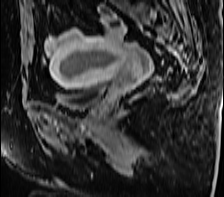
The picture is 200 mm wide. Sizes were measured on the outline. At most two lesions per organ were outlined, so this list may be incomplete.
FINDINGS: Uterus (wall and tumor together): 84 × 46 mm.
IMPRESSION: The tumor in the uterus proved to be endometrioid endometrial carcinoma.
Sagittal reformat of a post-contrast fat-suppressed T1-weighted MRI.